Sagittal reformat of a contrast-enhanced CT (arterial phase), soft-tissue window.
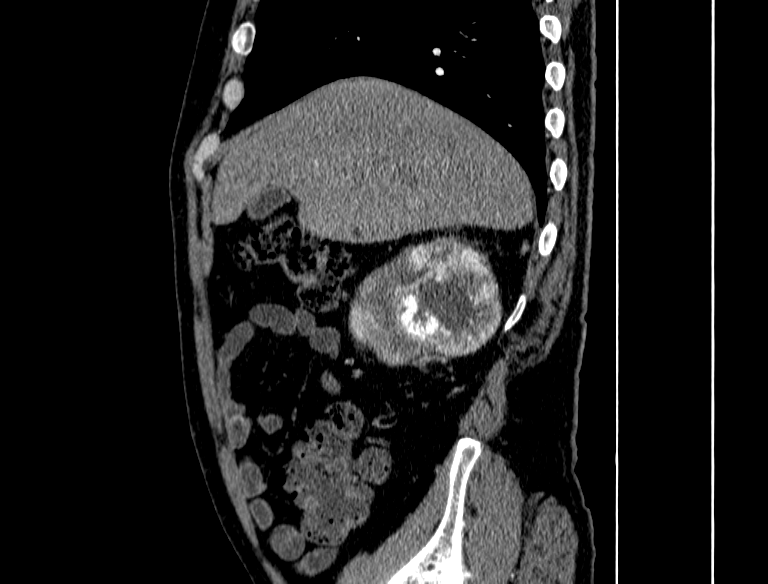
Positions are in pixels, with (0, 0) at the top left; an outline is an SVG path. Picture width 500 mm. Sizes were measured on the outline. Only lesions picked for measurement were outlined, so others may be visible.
Outlined region in the right kidney: 9.9 × 8.3 cm; outline M436 237H448L464 241L473 247L492 269L499 291L502 314L491 337L474 352L450 360L406 366L386 365L373 351L364 329L351 314V303L360 281L372 269L414 243Z.